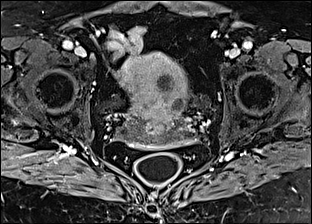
Picture 1: Post-contrast fat-suppressed T1-weighted MRI, axial slice.
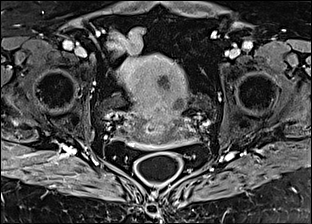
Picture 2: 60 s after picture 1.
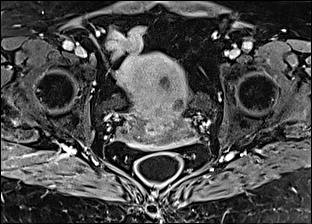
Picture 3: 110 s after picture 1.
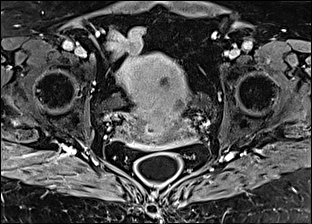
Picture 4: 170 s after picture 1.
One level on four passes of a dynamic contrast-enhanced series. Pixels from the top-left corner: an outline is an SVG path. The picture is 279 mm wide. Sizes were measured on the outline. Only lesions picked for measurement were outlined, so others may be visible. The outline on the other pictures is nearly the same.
- Uterus with the tumor inside it: 69 × 55 mm; outline M160 52L180 65L185 73L190 95L177 120L157 124L138 114L120 77L122 66L128 60Z
The tumor in the uterus proved to be endometrial carcinoma, endometrioid type.